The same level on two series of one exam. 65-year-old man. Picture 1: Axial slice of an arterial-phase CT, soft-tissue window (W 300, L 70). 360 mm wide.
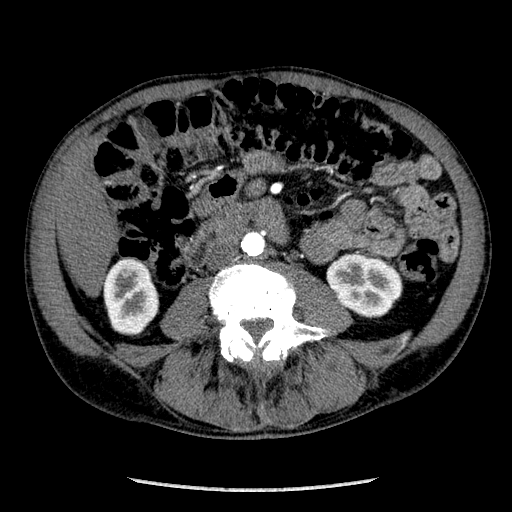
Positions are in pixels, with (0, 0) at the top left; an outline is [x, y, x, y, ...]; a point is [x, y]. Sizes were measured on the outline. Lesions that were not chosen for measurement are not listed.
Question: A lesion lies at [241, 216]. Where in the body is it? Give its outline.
Answer: Tumor in the head of the pancreas, 3.0 × 2.0 cm, mean 50 HU; outline [244, 202, 254, 206, 259, 216, 256, 228, 246, 230, 222, 226, 218, 221, 218, 212, 225, 205].
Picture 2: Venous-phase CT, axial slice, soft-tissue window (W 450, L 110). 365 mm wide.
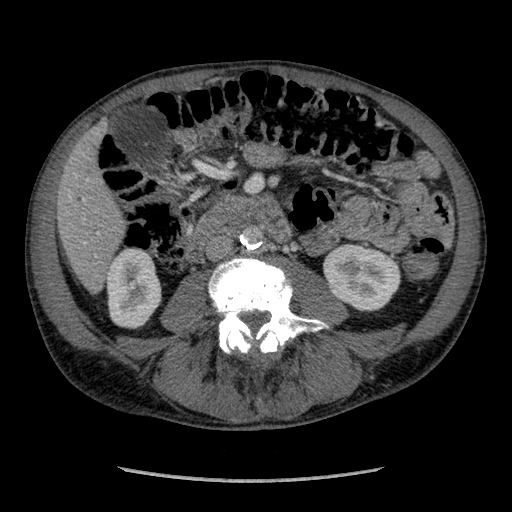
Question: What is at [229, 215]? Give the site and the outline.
Answer: Tumor in the head of the pancreas, 3.2 × 2.2 cm, about 85 HU; outline [224, 195, 240, 196, 251, 205, 254, 213, 254, 220, 245, 226, 230, 226, 221, 221, 213, 210, 212, 204, 216, 198].
Mean attenuation of the tumor in the head of the pancreas: 50 HU on picture 1 (arterial phase) and 85 HU on picture 2 (venous phase).
The tumor in the head of the pancreas proved to be ductal adenocarcinoma of the pancreas.